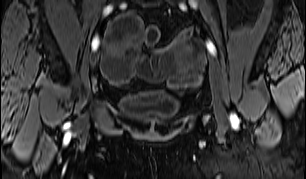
Coronal reformat of a post-contrast fat-suppressed T1-weighted MRI.
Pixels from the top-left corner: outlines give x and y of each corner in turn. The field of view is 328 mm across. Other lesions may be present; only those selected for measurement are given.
Right ovarian mass: 8.5 × 4.6 cm; <outline>134 9 144 25 141 47 143 55 134 67 129 79 125 83 115 85 101 72 101 46 107 22 118 13</outline>. Mass in the left ovary: 8.0 × 3.3 cm; <outline>196 37 202 39 205 45 205 65 189 69 188 74 182 77 166 77 159 83 152 83 137 75 137 67 152 52 182 47</outline>.